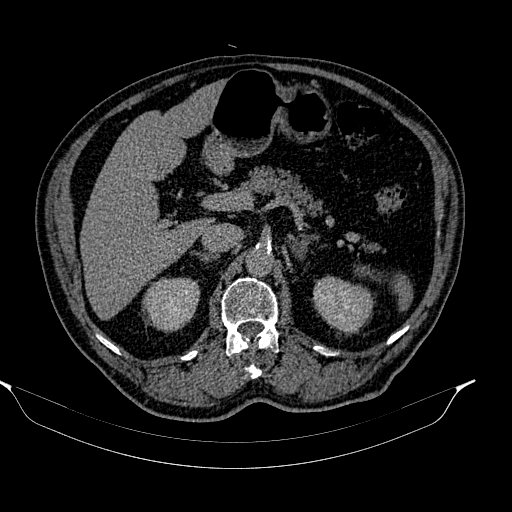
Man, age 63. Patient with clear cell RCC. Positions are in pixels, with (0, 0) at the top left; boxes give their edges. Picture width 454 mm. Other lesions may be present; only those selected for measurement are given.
[{"finding": "left adrenal lesion", "details": "15 mm in long axis", "box": "(left=292, top=241, right=307, bottom=256)"}]
Axial slice of a contrast-enhanced CT, soft-tissue window.